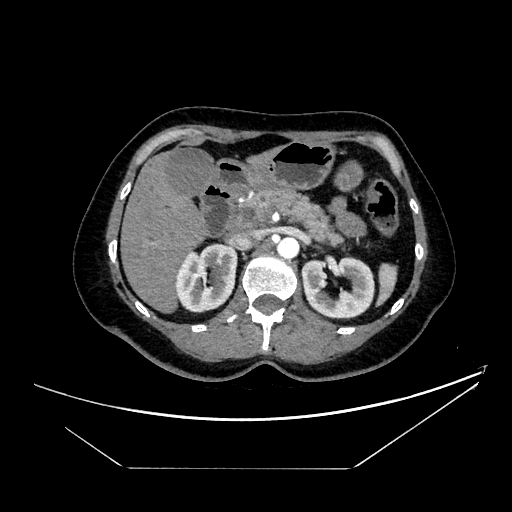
Picture 1: Axial slice of an arterial-phase CT, soft-tissue window (W 350, L 50).
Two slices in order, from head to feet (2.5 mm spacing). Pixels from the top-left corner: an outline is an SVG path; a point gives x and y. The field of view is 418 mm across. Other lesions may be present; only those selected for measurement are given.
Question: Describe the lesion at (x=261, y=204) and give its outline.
Answer: Edge of the mass in the head of the pancreas, 23 mm in long axis; outline M261 190H267L270 191L271 195V200L268 208L263 214H256L246 207V202L256 192Z.
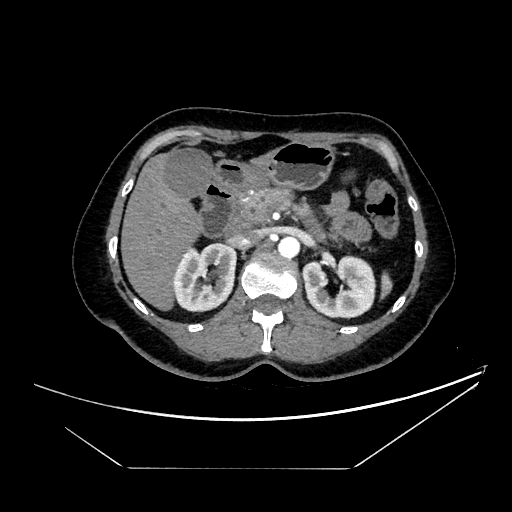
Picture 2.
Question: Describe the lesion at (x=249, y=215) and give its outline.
Answer: Mass in the head of the pancreas, 36 mm in long axis, about 80 HU; outline M263 189H273L279 191L280 198L277 202L267 207L266 217L262 223L254 224L246 221L241 212V208L247 198Z.
Tissue diagnosis of the mass in the head of the pancreas: pancreatic ductal adenocarcinoma.